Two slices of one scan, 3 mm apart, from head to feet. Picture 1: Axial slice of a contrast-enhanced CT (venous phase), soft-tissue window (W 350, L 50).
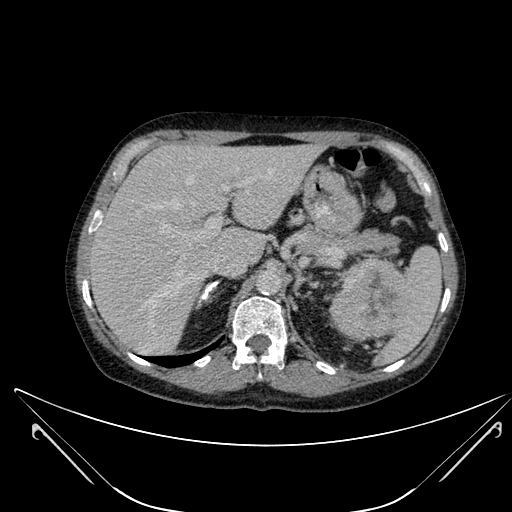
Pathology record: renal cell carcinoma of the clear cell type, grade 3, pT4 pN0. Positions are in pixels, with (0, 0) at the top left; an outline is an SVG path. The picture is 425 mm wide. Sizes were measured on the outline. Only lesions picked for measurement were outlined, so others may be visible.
Measured lesion: A mass in the left kidney is seen (71 × 59 mm, about 80 HU); outline M368 259L381 260L391 263L403 276L407 290L405 311L400 328L391 334L370 336L360 340L345 335L333 324L330 309L332 300L341 290L348 271L354 265Z.
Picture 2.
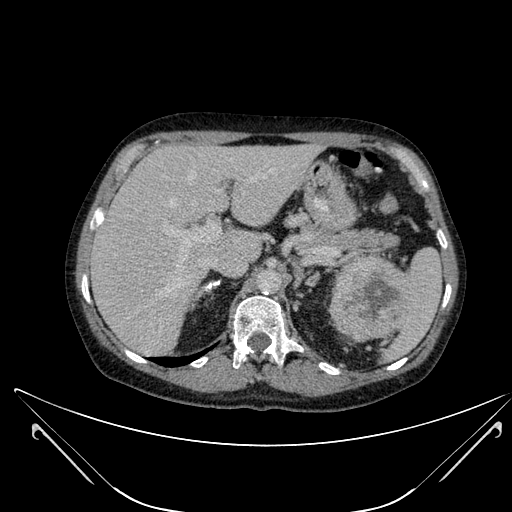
Mass in the left kidney: 73 × 65 mm, about 75 HU; outline M376 256L392 262L407 277L411 293L410 301L400 329L383 336L359 341L336 327L330 310L337 275L345 263L358 257Z.